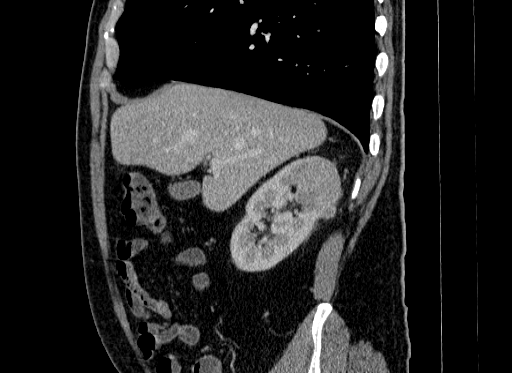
Sagittal reformat of a contrast-enhanced CT (venous phase), soft-tissue window (W 360, L 60).
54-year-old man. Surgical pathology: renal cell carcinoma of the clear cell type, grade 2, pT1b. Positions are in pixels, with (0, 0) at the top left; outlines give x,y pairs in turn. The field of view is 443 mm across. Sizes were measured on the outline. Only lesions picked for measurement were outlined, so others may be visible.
The picture shows a right renal mass, 55 × 42 mm, mean 75 HU; outline (311,157,333,163,338,173,341,190,333,216,328,218,316,215,315,210,304,207,293,195,297,189,299,167).